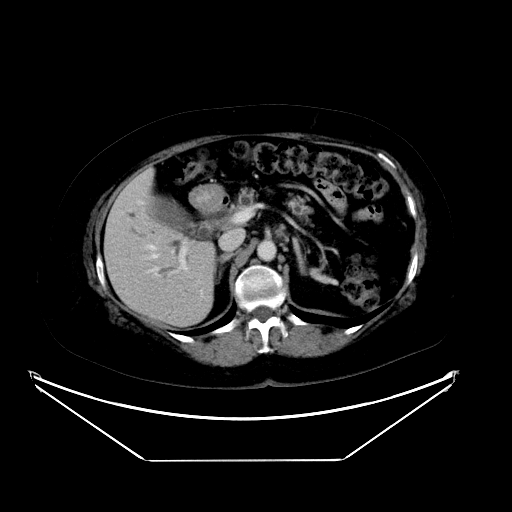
Picture 1: Contrast-enhanced CT, axial slice, soft-tissue window.
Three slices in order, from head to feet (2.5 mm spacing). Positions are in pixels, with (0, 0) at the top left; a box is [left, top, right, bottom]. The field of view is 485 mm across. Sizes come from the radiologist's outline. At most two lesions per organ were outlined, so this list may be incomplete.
FINDINGS: The picture shows a retroperitoneal lymph node, 1.1 × 0.8 cm; box [274, 229, 284, 238].
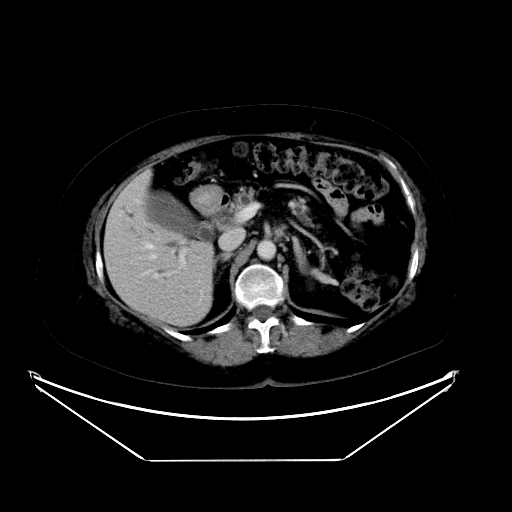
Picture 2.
FINDINGS: The picture shows a retroperitoneal lymph node, 0.9 cm in short axis; box [275, 227, 283, 238].
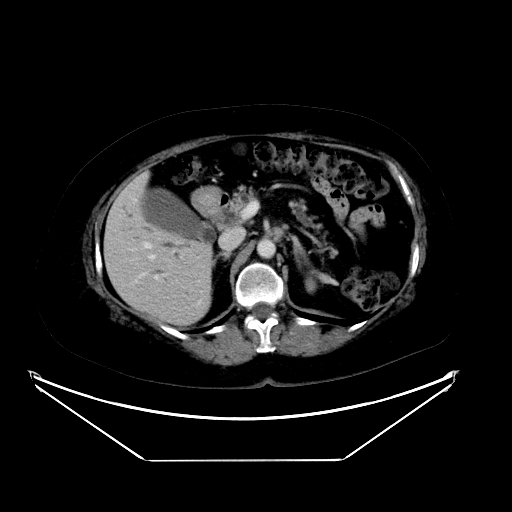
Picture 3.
FINDINGS: Retroperitoneal lymph node: 1.1 cm in short axis; box [273, 225, 283, 241].